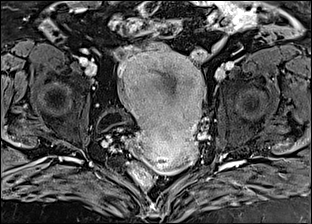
Picture 1: Axial slice of a post-contrast fat-suppressed T1-weighted MRI.
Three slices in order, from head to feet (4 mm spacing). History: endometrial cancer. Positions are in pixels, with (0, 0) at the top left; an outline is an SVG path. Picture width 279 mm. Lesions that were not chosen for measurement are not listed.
- Uterus with the tumor inside it: 11.3 × 7.6 cm; outline M137 53H180L195 63L204 80L205 96L193 135L198 155L193 164L177 173L164 175L134 156L129 147V141L138 132L139 124L119 96L117 74L123 62Z
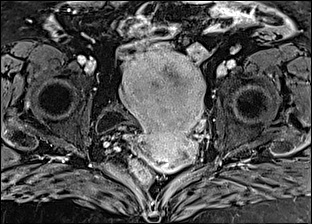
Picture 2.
- Uterus with the tumor inside it: 11.0 × 7.7 cm; outline M151 51H171L182 55L199 66L206 83L201 116L189 135L197 143L198 154L191 164L172 172L156 169L129 148L131 138L143 134L144 131L119 93V83L128 63L137 56Z
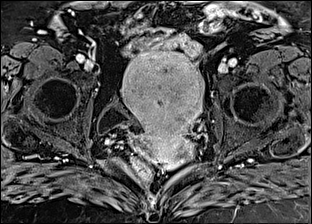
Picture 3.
- Uterus with the tumor inside it: 10.9 cm in long axis; outline M146 52H171L183 55L192 61L204 80L201 110L185 134L195 144L196 149L184 164L171 171L161 169L145 160L128 140L129 135H138L144 130L141 123L123 101L120 85L128 61Z